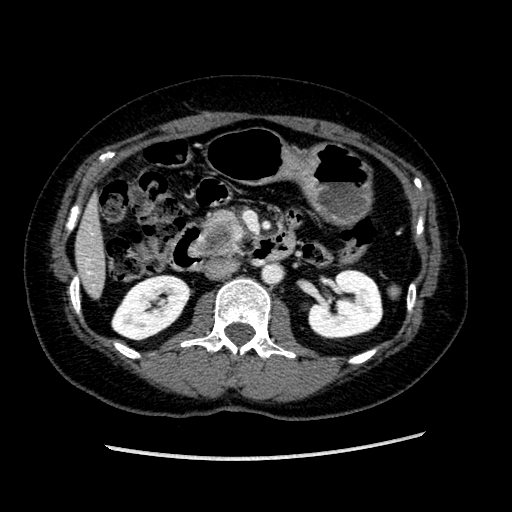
Picture 1: Axial slice of a venous-phase CT, soft-tissue window.
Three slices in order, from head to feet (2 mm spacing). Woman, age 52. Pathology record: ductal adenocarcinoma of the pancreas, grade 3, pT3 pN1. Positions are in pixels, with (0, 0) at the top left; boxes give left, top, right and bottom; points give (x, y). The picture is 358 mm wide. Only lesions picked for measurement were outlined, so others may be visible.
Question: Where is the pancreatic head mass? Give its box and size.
Answer: <box>203 224 231 249</box>, 2.2 × 1.5 cm.
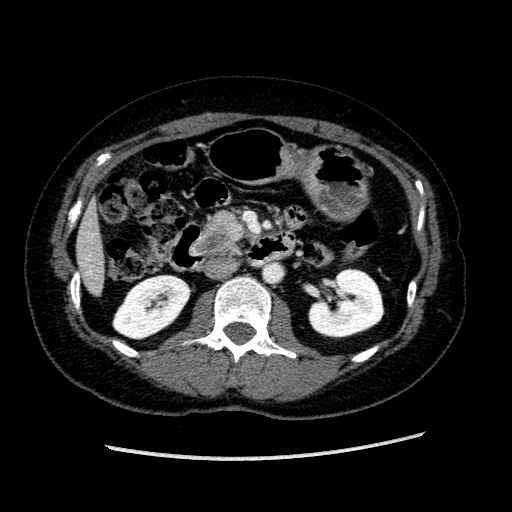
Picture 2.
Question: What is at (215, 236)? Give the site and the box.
Answer: Edge of the pancreatic head mass, 1.9 cm in long axis; <box>206 228 229 249</box>.
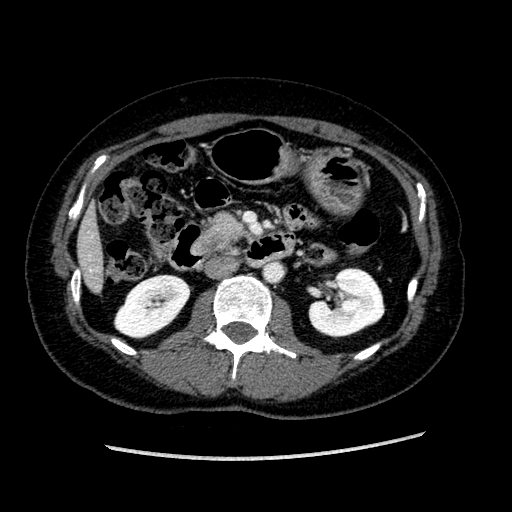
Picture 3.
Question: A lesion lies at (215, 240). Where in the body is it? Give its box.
Answer: Outer part of the pancreatic head mass, 1.5 × 0.8 cm; <box>207 232 223 248</box>.